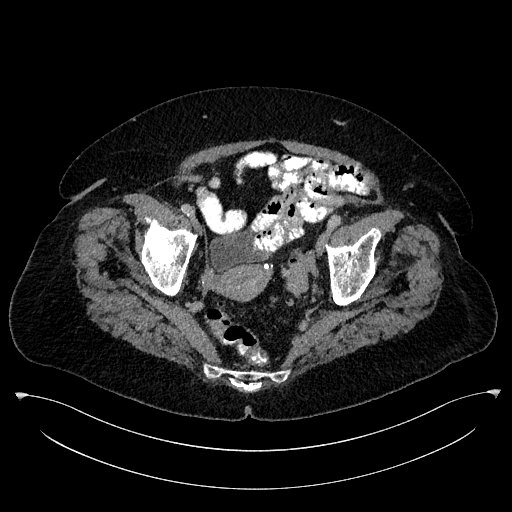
Picture 1: Contrast-enhanced CT (venous phase), axial slice, soft-tissue window.
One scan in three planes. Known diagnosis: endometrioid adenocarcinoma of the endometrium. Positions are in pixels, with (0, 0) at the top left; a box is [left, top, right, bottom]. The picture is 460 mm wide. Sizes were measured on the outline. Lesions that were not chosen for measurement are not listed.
- Tumor in the uterus: 23 × 10 mm; box [230, 273, 254, 287]
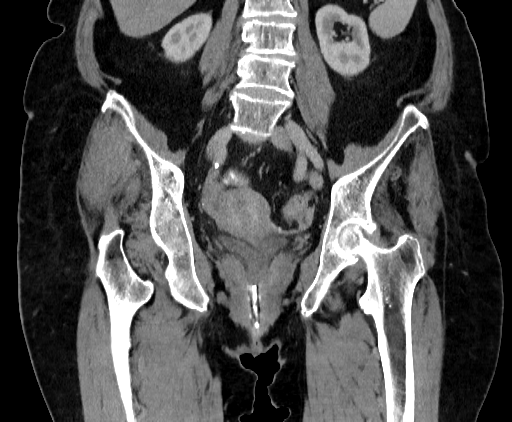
Picture 2: Contrast-enhanced CT (venous phase), coronal reformat, soft-tissue window.
- Tumor in the uterus: 28 mm in long axis; box [231, 200, 255, 228]
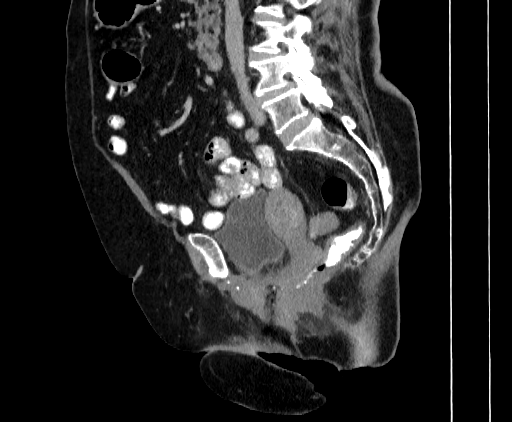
Picture 3: Venous-phase CT, sagittal reformat, soft-tissue window.
- Tumor in the uterus: 27 mm in long axis; box [274, 200, 290, 228]
Whole tumor in the uterus: 25 × 10 × 26 mm (long axis, short axis, height); volume about 3.8 mL.